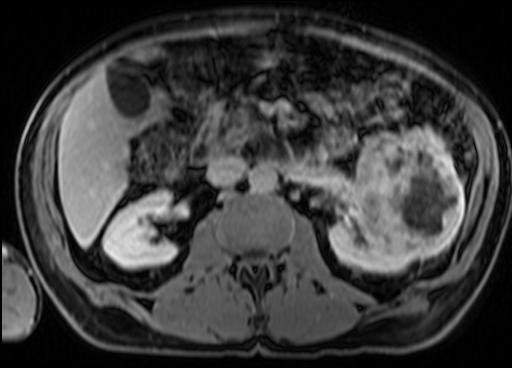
Picture 1: Axial slice of a post-contrast fat-suppressed T1-weighted MRI.
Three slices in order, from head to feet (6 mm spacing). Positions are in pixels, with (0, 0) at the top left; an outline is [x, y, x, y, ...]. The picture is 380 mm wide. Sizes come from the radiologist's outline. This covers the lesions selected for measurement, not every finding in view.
FINDINGS: A left renal mass is seen (96 × 83 mm); outline [411, 131, 431, 134, 446, 142, 458, 172, 461, 214, 452, 236, 445, 244, 418, 252, 396, 251, 376, 241, 361, 221, 355, 203, 357, 162, 364, 145, 380, 135].
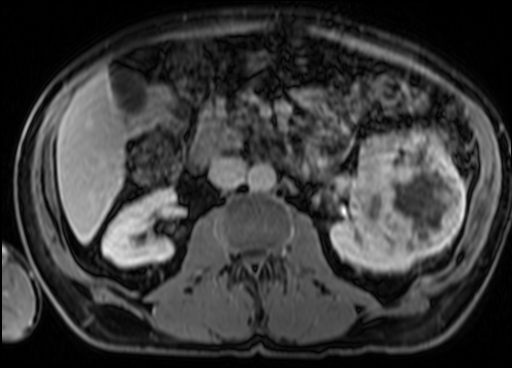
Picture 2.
FINDINGS: Left renal mass: 95 mm in long axis; outline [409, 133, 434, 139, 445, 147, 457, 169, 462, 188, 461, 219, 446, 242, 422, 250, 391, 248, 378, 242, 364, 227, 356, 205, 359, 157, 372, 139, 386, 134].
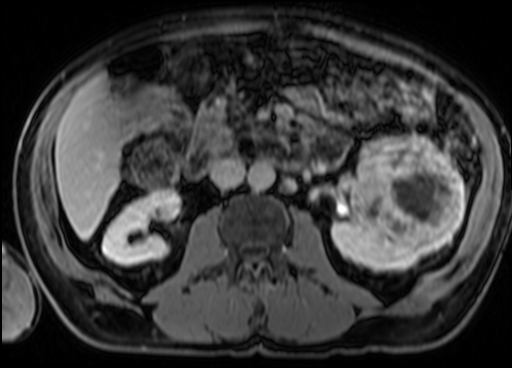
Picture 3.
FINDINGS: Left renal mass: 93 × 80 mm; outline [403, 134, 429, 141, 443, 150, 457, 171, 463, 189, 463, 214, 454, 233, 443, 243, 418, 249, 387, 245, 377, 241, 361, 221, 357, 204, 359, 158, 370, 141, 379, 136].
IMPRESSION: Pathology of the left renal mass: clear cell RCC.